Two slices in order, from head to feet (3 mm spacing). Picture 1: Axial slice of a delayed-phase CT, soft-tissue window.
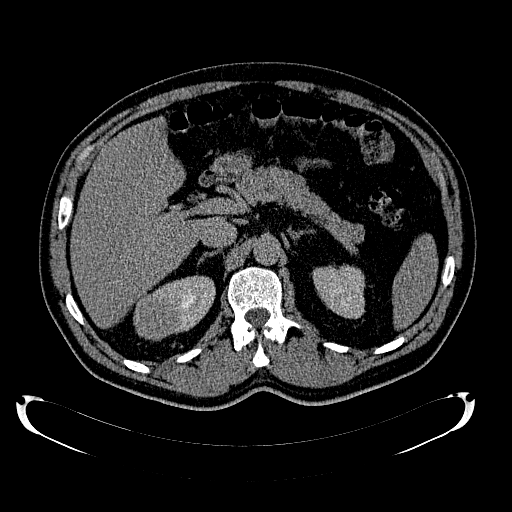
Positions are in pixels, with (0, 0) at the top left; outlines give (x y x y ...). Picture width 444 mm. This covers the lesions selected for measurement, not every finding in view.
The picture shows a tumor in the right kidney, 48 × 41 mm; outline (158 290 173 292 180 298 184 308 184 316 180 327 170 335 158 339 148 339 139 335 134 326 133 318 134 310 138 302 145 295).
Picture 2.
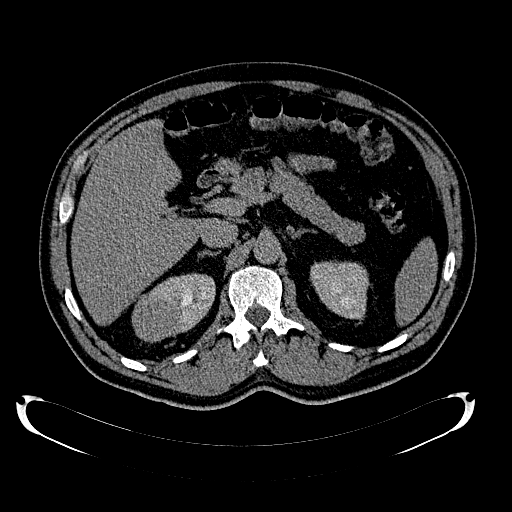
A tumor in the right kidney is seen (45 × 41 mm); outline (152 293 165 294 175 299 181 314 181 321 176 331 156 341 148 341 139 337 132 322 132 313 140 298).
Tissue diagnosis of the tumor in the right kidney: clear cell RCC.